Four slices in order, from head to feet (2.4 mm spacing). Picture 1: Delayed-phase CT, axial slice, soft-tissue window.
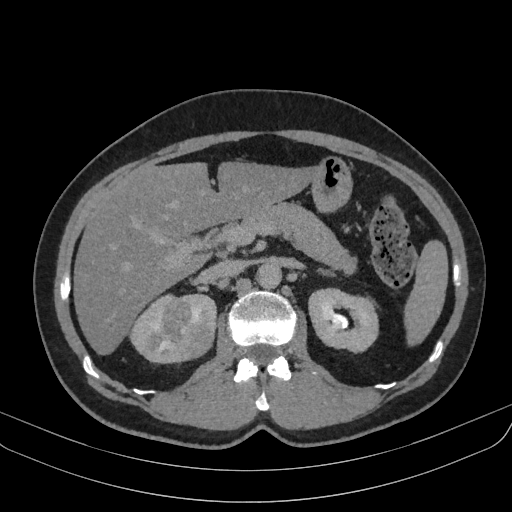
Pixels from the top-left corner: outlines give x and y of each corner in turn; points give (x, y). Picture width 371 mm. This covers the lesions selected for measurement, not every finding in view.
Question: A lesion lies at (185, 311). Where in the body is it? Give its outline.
Answer: Right renal mass, 2.7 × 2.0 cm; <outline>175 301 184 302 189 305 192 310 192 318 181 329 172 334 166 334 161 326 161 316 163 309 169 303</outline>.
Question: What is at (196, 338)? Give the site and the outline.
Answer: Outer part of the tumor in the right kidney, 3.3 × 2.3 cm; <outline>197 321 205 321 211 323 213 326 214 334 213 341 209 349 204 353 191 358 182 358 180 355 176 345 177 338 180 332 187 326</outline>.
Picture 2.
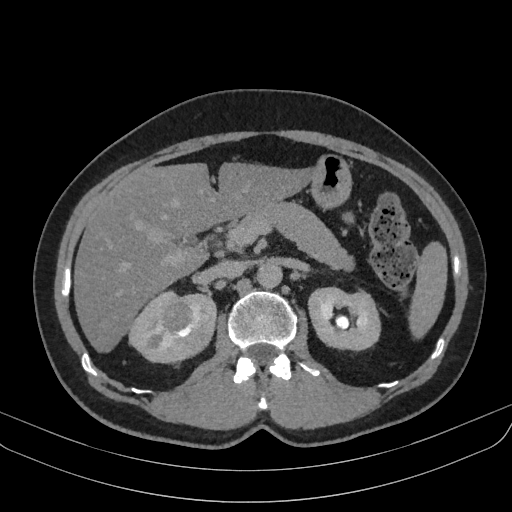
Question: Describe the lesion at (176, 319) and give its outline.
Answer: Right renal mass, 2.6 cm in long axis; <outline>177 300 187 302 192 307 194 313 192 322 182 330 175 332 167 332 163 327 162 317 165 306</outline>.
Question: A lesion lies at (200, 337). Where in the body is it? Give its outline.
Answer: Outer part of the tumor in the right kidney, 2.5 × 1.5 cm; <outline>200 326 209 327 211 330 211 336 207 346 197 353 191 354 187 353 185 349 185 344 190 332</outline>.
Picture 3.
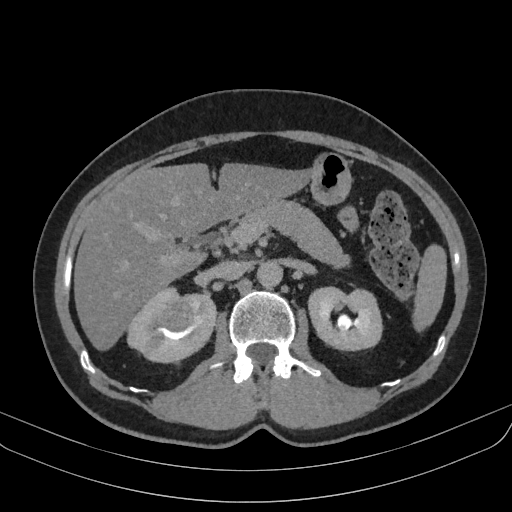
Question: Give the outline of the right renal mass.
Answer: <outline>178 299 189 302 194 307 195 312 195 318 192 325 177 332 170 332 165 330 160 320 161 312 164 306 169 302</outline>, 2.7 × 2.3 cm.
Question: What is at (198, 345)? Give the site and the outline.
Answer: Outer part of the tumor in the right kidney, 1.6 × 0.8 cm; <outline>207 333 208 335 202 346 196 350 193 350 192 345 195 337 200 334</outline>.
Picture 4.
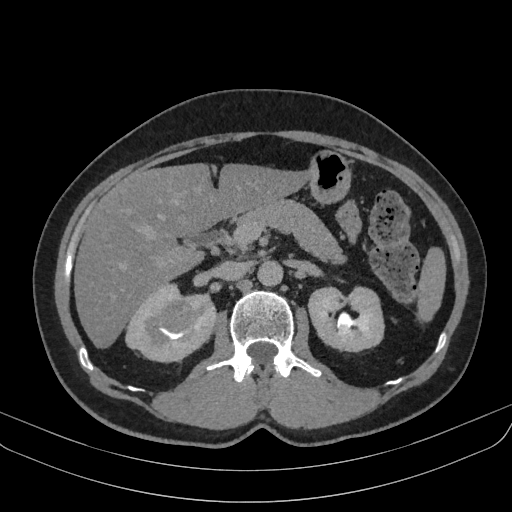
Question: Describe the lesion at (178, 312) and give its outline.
Answer: Right renal mass, 2.9 × 2.5 cm; <outline>179 298 192 303 196 309 196 318 194 324 189 328 181 332 172 332 164 329 161 327 159 322 159 316 163 306 167 301</outline>.